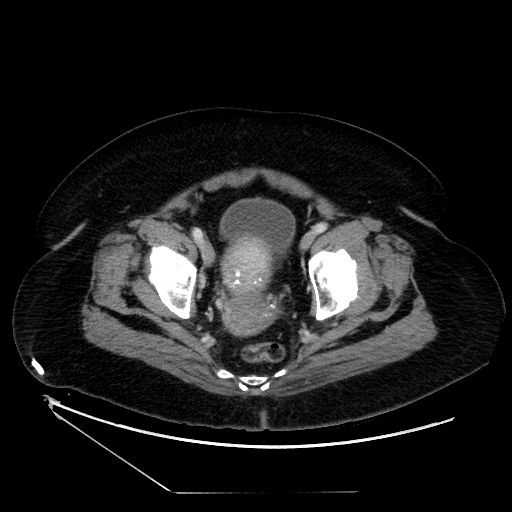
Picture 1: Contrast-enhanced CT, axial slice, soft-tissue window (W 360, L 60).
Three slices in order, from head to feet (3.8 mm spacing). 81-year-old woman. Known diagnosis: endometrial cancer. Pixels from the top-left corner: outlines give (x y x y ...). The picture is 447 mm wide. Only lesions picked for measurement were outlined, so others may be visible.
The picture shows the tumor-bearing uterus, 87 × 47 mm; outline (248 236 264 242 271 256 271 275 264 290 275 299 277 313 275 320 262 330 241 335 229 331 223 320 223 310 230 298 223 281 222 262 232 240).
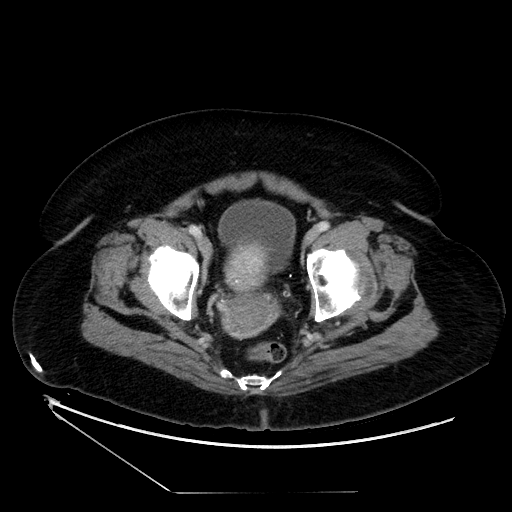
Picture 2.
The picture shows the tumor-bearing uterus, 85 × 50 mm; outline (256 243 261 247 266 262 266 274 258 290 271 293 277 297 280 307 279 316 276 323 261 334 249 338 236 338 229 335 221 324 222 306 235 295 227 285 224 266 229 255 240 245).
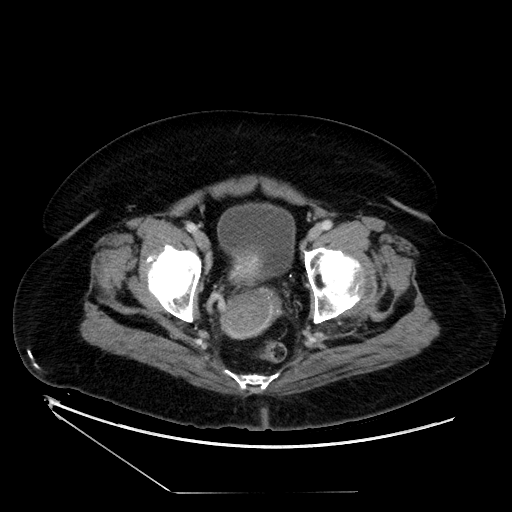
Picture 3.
The picture shows the tumor-bearing uterus (part 1 of 2), 34 × 27 mm; outline (253 253 257 254 261 264 261 275 259 280 254 284 248 286 236 286 230 283 228 277 228 271 232 262 244 254). The tumor-bearing uterus (part 2 of 2) is seen (58 × 39 mm); outline (258 286 269 287 277 292 282 308 273 324 250 338 234 338 224 332 220 320 229 299).